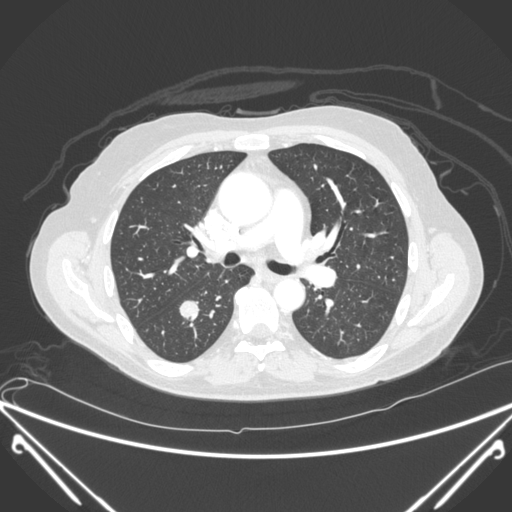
Picture 1: Axial slice of a CT through the chest, lung window (W 1500, L −600).
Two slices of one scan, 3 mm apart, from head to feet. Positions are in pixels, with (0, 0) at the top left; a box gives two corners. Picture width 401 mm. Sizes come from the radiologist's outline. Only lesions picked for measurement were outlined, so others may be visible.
FINDINGS: A right pulmonary lesion is seen (1.5 × 1.2 cm); box x1=180 y1=301 x2=198 y2=317.
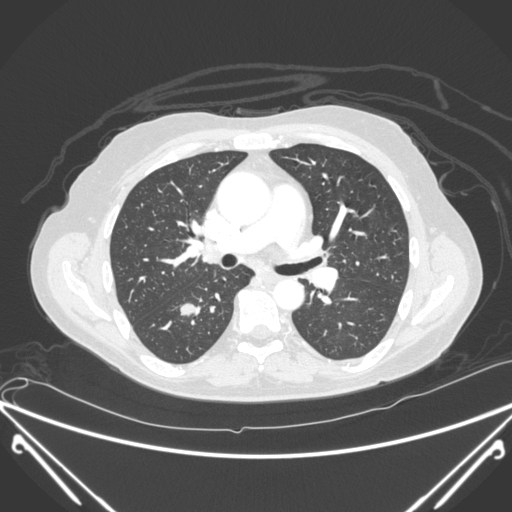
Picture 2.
FINDINGS: A right pulmonary lesion is seen (1.2 × 0.8 cm); box x1=180 y1=303 x2=194 y2=314.